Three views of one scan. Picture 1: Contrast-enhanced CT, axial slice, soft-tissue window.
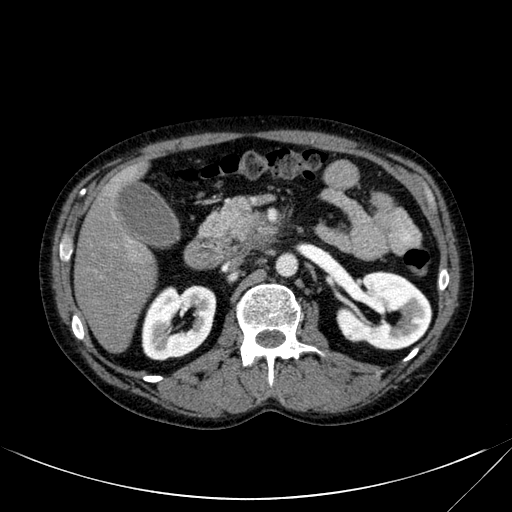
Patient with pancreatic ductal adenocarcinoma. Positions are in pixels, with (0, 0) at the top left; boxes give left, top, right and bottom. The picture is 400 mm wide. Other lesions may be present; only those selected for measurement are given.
Mass in the head of the pancreas: 32 × 28 mm; <box>239 213 276 250</box>.
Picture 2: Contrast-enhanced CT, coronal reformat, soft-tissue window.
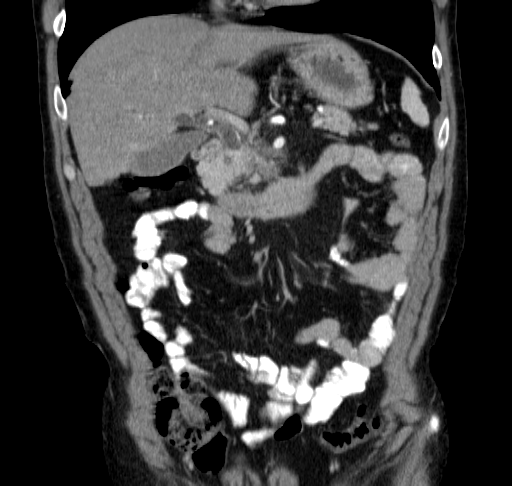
Mass in the head of the pancreas: 31 × 20 mm; <box>239 152 278 176</box>.
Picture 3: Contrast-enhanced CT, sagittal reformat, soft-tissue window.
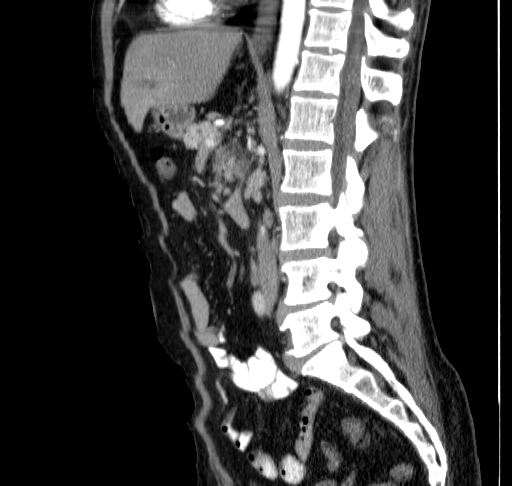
The picture shows a mass in the head of the pancreas, 29 × 19 mm; <box>213 152 250 176</box>. The picture shows a retroperitoneal lymph node (no. 1), 24 × 17 mm; <box>244 171 269 199</box>. A retroperitoneal lymph node (no. 2) is seen (9 mm in short axis); <box>262 207 274 228</box>.
Over the whole scan the mass in the head of the pancreas measures 32 × 28 mm across and 20 mm from top to bottom, about 8.4 mL.